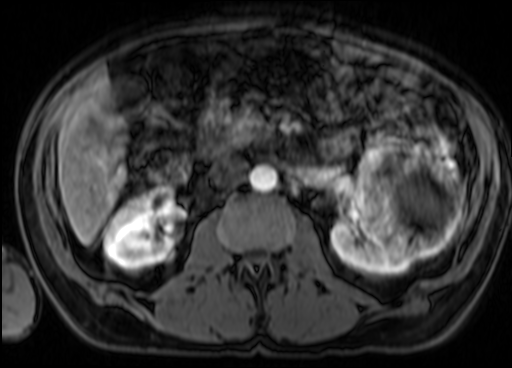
Picture 1: Axial slice of a post-contrast fat-suppressed T1-weighted MRI.
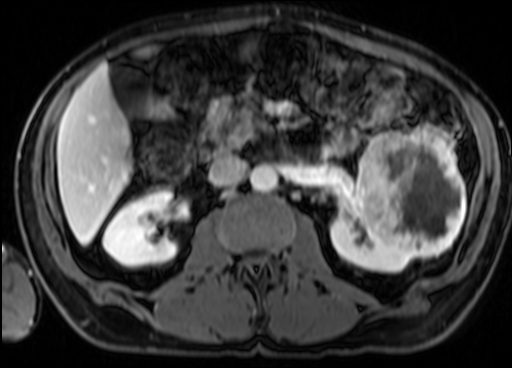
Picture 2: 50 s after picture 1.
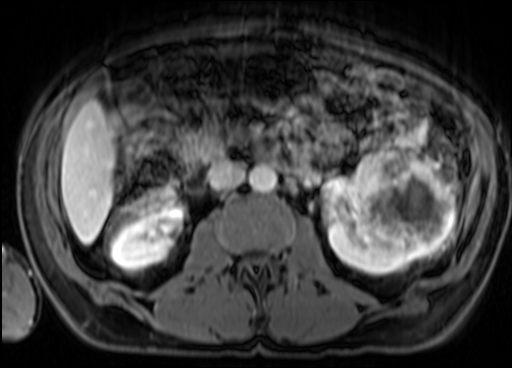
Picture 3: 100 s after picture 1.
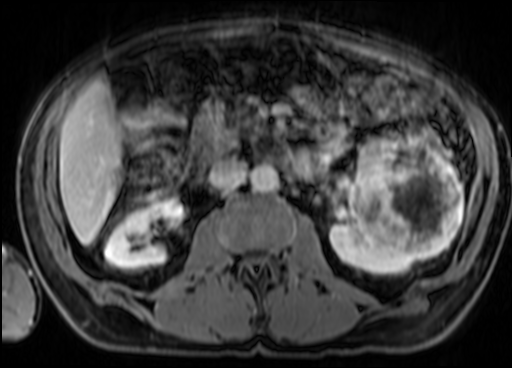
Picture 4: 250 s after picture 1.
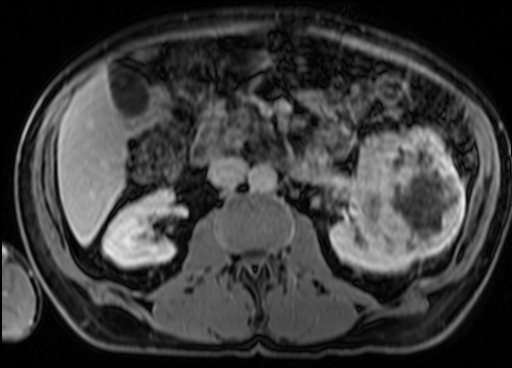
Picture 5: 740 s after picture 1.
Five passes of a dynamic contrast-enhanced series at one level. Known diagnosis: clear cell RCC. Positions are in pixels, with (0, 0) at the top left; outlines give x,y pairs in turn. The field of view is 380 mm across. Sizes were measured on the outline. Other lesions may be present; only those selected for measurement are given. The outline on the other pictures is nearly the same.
The picture shows a tumor in the left kidney, 9.5 cm in long axis; outline (410,132,435,137,445,144,456,166,462,190,460,222,448,241,430,249,407,251,383,245,367,230,356,206,356,176,359,156,371,139,380,135).